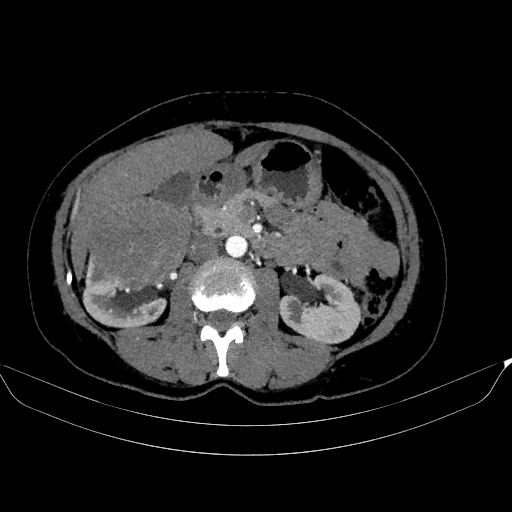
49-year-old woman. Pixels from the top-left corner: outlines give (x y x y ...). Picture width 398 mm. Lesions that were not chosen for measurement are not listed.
Measured lesion:
- Mass in the right kidney: 79 × 71 mm; outline (130 197 151 198 174 207 185 216 188 227 188 244 179 264 163 280 138 287 124 285 107 277 98 268 90 248 91 231 99 215 112 204)
Pathology of the mass in the right kidney: clear cell renal cell carcinoma.
Arterial-phase CT, axial slice, soft-tissue window.